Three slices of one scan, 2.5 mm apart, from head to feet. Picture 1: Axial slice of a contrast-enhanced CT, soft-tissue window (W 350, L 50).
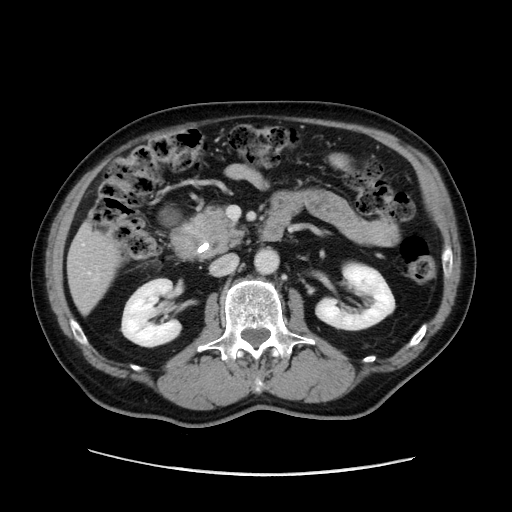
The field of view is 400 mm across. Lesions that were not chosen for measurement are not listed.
Tumor in the head of the pancreas: 16 × 12 mm, mean 105 HU.
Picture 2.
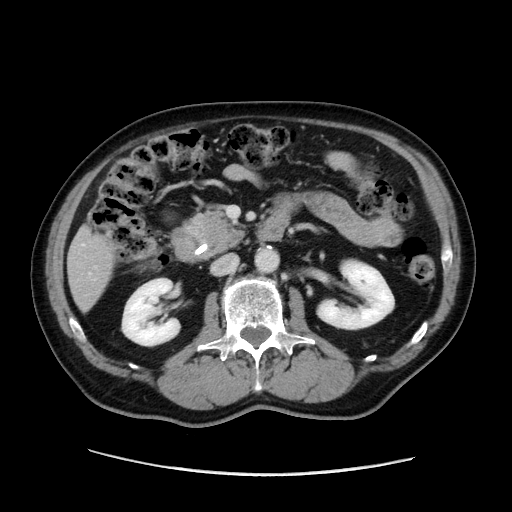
Outer part of the tumor in the head of the pancreas: 11 mm in long axis.
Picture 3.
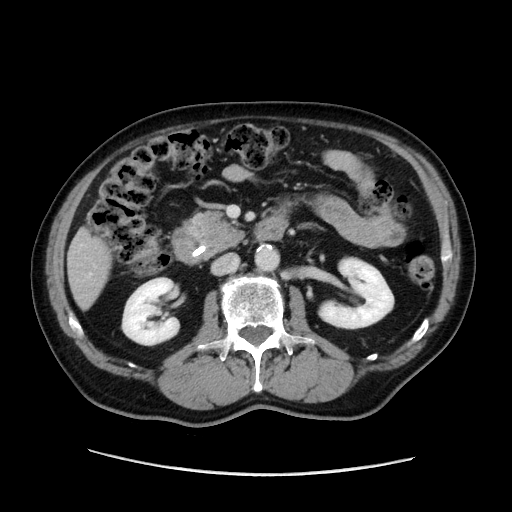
A tumor in the head of the pancreas is seen (17 mm in long axis, averaging 110 HU).
Pathology of the tumor in the head of the pancreas: ductal adenocarcinoma of the pancreas.